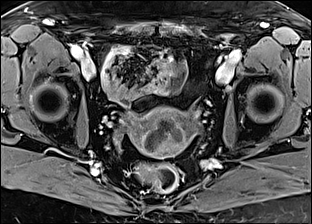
Picture 1: Axial slice of a post-contrast fat-suppressed T1-weighted MRI.
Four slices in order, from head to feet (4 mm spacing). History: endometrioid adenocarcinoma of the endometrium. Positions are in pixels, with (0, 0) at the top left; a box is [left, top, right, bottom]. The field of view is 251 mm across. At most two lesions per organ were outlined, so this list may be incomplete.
The tumor-bearing uterus is seen (54 mm in long axis); box [127, 106, 194, 158].
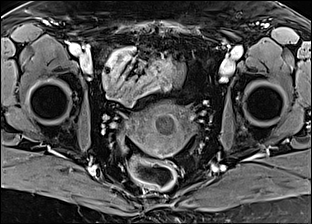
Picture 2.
Tumor-bearing uterus: 50 × 42 mm; box [131, 104, 192, 156].
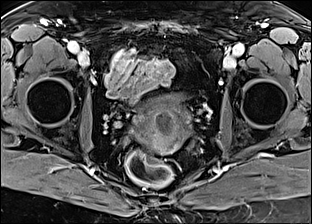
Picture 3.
The picture shows the tumor-bearing uterus, 44 × 42 mm; box [135, 103, 189, 155].
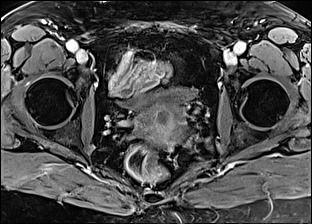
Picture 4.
The tumor-bearing uterus is seen (37 × 36 mm); box [141, 102, 184, 147].